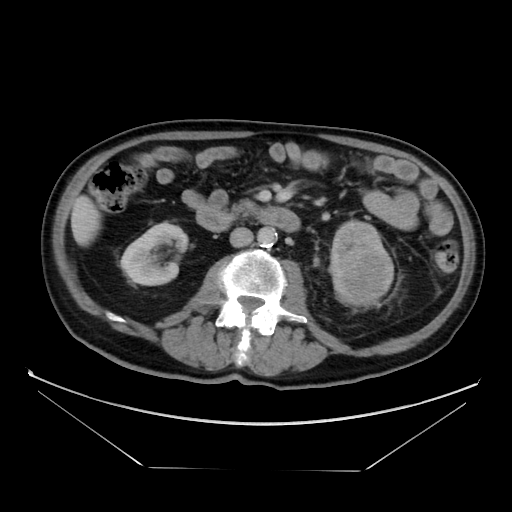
Picture 1: Axial slice of a contrast-enhanced CT, soft-tissue window.
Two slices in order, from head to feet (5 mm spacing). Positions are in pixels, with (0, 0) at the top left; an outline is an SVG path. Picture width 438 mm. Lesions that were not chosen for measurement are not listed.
FINDINGS: The picture shows a left renal mass, 73 × 53 mm; outline M349 221L366 223L377 230L392 267V277L387 289L367 304L347 303L338 299L328 267L336 232Z.
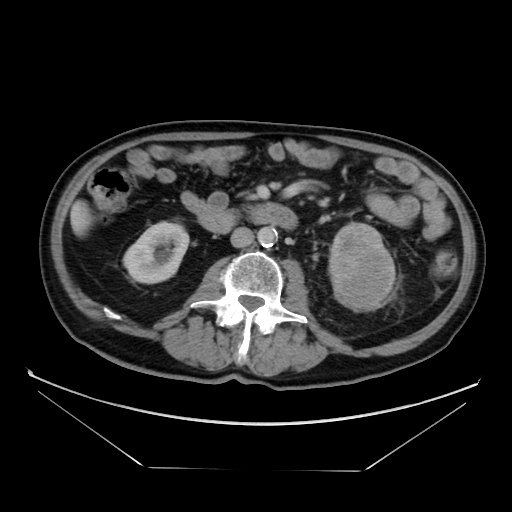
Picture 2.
FINDINGS: A left renal mass is seen (75 × 56 mm); outline M356 222L378 231L394 269L389 293L377 304L366 308H353L338 302L328 272L331 250L337 233L344 226Z.
IMPRESSION: The left renal mass proved to be clear cell renal cell carcinoma.